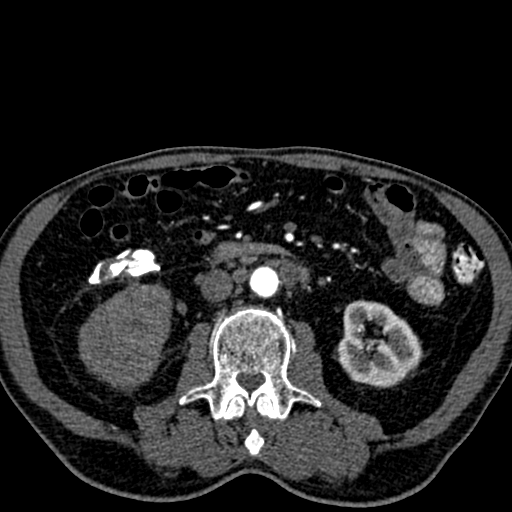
Arterial-phase CT, axial slice, soft-tissue window.
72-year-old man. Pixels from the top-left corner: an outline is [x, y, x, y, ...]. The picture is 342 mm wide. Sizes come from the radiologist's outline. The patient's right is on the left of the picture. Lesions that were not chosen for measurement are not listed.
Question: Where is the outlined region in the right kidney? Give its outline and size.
Answer: Outline [137, 285, 161, 286, 169, 294, 171, 309, 168, 328, 153, 374, 140, 384, 124, 388, 106, 383, 88, 372, 78, 351, 78, 338, 92, 312, 117, 294], 7.6 cm in long axis.
The tumor in the right kidney proved to be clear cell RCC.